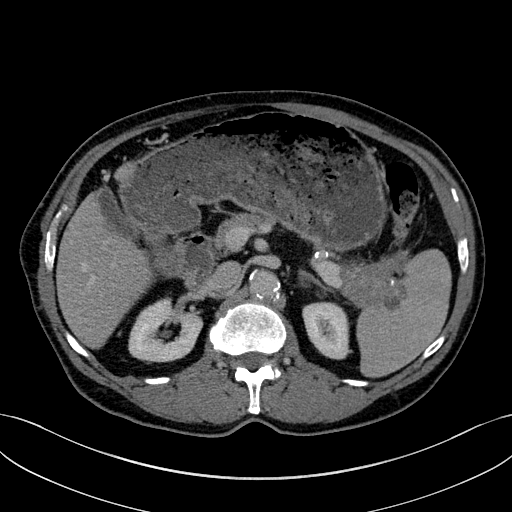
Contrast-enhanced CT (venous phase), axial slice, soft-tissue window (W 400, L 90).
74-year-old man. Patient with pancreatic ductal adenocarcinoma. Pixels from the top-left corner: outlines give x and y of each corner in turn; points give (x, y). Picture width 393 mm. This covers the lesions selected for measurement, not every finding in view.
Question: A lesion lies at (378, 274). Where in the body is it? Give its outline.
Answer: Tumor in the tail of the pancreas, 56 × 38 mm, mean 65 HU; <outline>398 251 405 256 402 272 392 274 405 291 405 296 395 305 388 306 380 302 357 304 342 293 341 266 380 262</outline>.